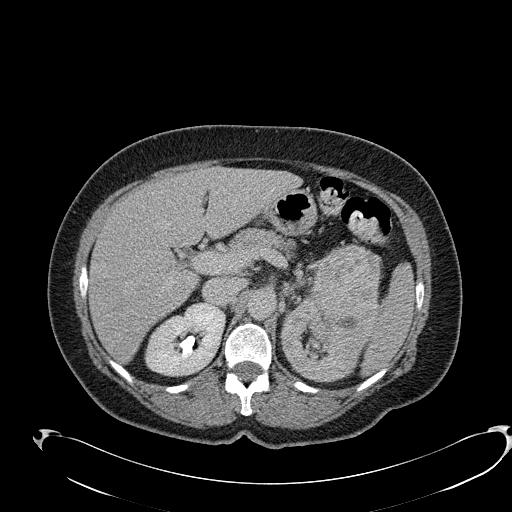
Axial slice of a CT, soft-tissue window (W 400, L 40).
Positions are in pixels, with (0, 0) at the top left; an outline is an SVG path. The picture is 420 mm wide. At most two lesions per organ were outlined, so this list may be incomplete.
- Left renal mass: 7.9 cm in long axis; outline M347 245L359 246L375 253L380 260L374 324L368 336L356 340L341 339L322 330L318 325L313 305L312 286L319 264L335 249Z
Tissue diagnosis of the left renal mass: clear cell RCC.